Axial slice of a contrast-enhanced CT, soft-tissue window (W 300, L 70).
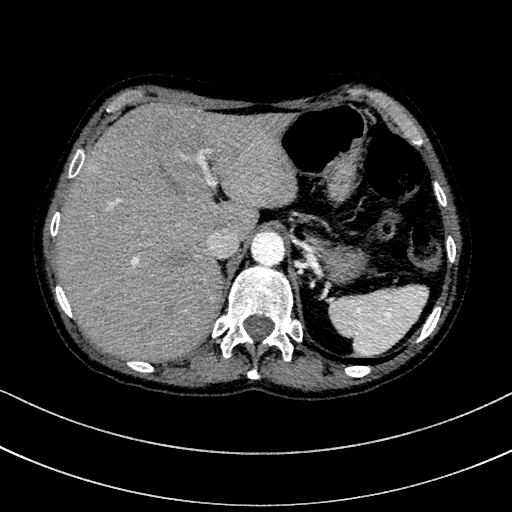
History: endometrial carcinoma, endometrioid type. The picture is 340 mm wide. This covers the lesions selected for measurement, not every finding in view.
FINDINGS: A lesion in the liver is seen (9 mm in long axis, about 125 HU).